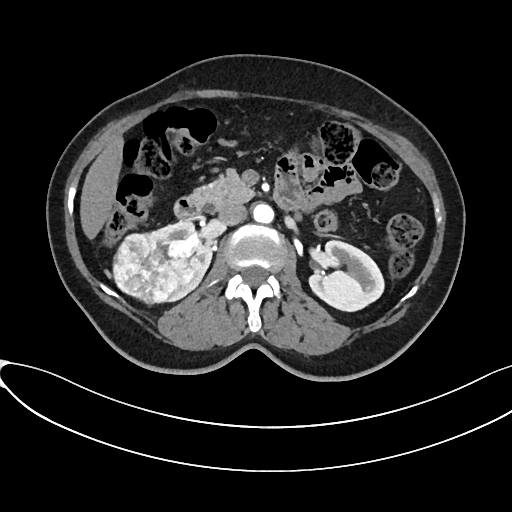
TECHNIQUE: Arterial-phase CT, axial slice, soft-tissue window (W 400, L 40).
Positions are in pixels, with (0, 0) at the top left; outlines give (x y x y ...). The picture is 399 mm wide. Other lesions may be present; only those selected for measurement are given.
FINDINGS: The picture shows a right renal mass, 63 × 49 mm, averaging 155 HU; outline (145 234 156 239 164 257 185 258 191 265 193 276 191 282 164 300 155 301 149 295 137 297 123 291 117 283 114 272 116 254 126 237).
IMPRESSION: The right renal mass proved to be clear cell RCC.